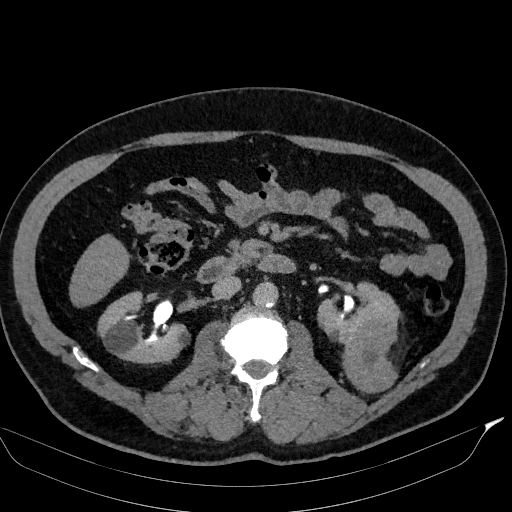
Picture 1: Delayed-phase CT, axial slice, soft-tissue window (W 350, L 50).
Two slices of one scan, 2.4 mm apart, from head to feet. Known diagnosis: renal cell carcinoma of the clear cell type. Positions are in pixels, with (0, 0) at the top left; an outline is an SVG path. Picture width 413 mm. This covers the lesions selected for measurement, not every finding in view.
Selected for measurement:
- Left renal mass: 67 mm in long axis; outline M379 310L388 313L396 325V335L386 356L396 371V377L383 389L365 391L352 384L345 370L346 348L340 339V328L345 322L367 311Z
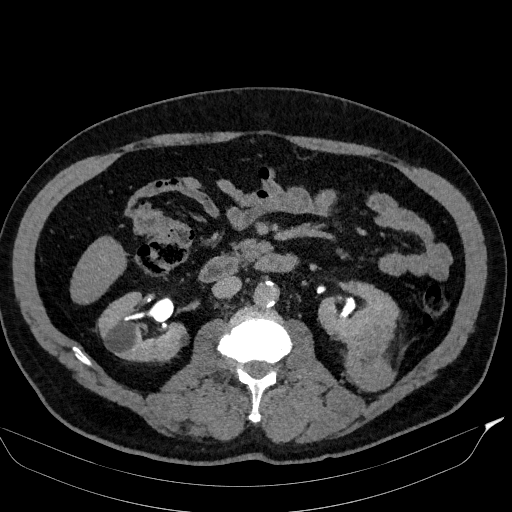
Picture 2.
- Left renal mass: 64 × 41 mm; outline M370 311L386 315L394 329L383 355L391 369L392 380L389 385L374 390L360 388L352 380L345 363L348 348L342 332L347 322Z